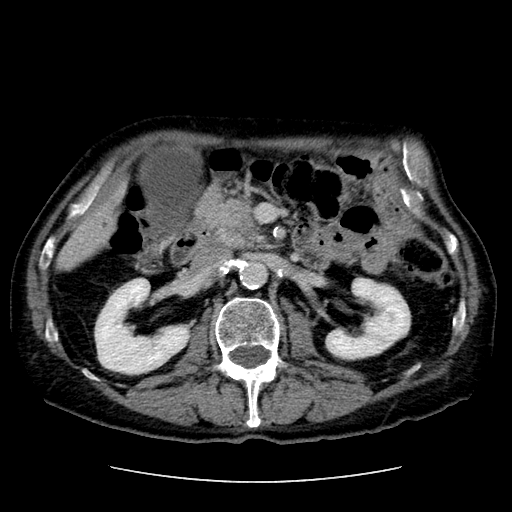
Contrast-enhanced CT (venous phase), axial slice, soft-tissue window (W 300, L 70).
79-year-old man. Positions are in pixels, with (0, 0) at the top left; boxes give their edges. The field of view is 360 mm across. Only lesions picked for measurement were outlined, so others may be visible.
The picture shows a mass in the head of the pancreas, 3.7 × 3.2 cm, averaging 85 HU; box (left=208, top=200, right=255, bottom=246).
Tissue diagnosis of the mass in the head of the pancreas: pancreatic ductal adenocarcinoma.